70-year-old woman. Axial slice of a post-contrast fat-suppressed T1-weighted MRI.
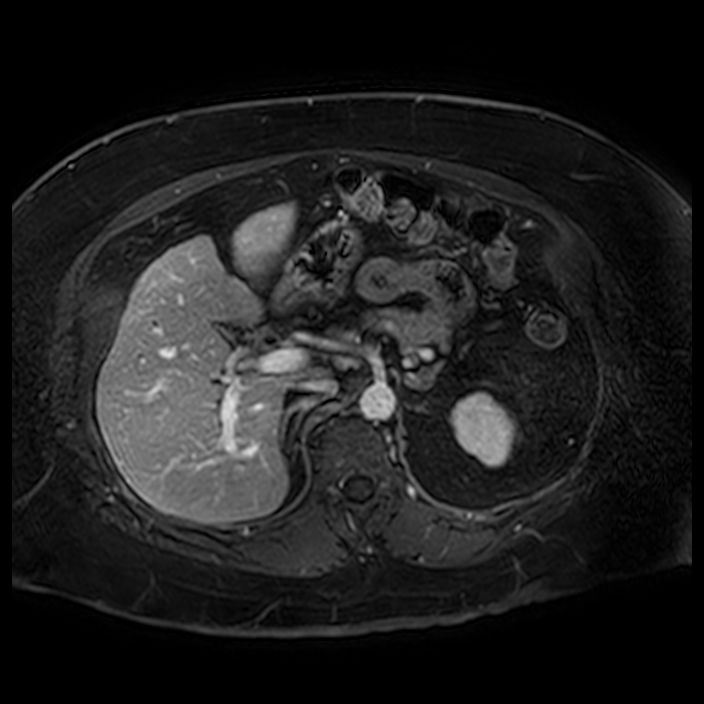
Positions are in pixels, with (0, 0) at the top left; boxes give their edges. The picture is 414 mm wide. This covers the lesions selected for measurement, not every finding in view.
FINDINGS: Edge of the lesion in the left adrenal gland: 1.2 × 0.9 cm; box (left=418, top=368, right=433, bottom=387).